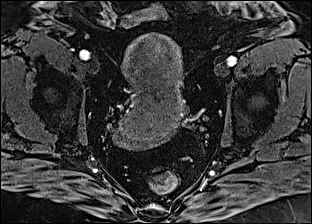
Picture 1: Post-contrast fat-suppressed T1-weighted MRI, axial slice.
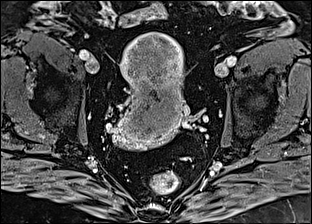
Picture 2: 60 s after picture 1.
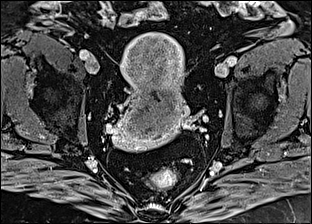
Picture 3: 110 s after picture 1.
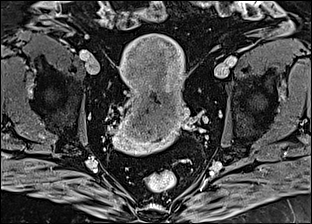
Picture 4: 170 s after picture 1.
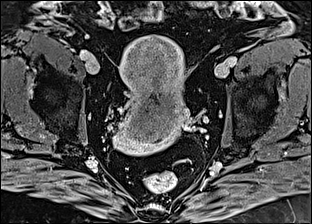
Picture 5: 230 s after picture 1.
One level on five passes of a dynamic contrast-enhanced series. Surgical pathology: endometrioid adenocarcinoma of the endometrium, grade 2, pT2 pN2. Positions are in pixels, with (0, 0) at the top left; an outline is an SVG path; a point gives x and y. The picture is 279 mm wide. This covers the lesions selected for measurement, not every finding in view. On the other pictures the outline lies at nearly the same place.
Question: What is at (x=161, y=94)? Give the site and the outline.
Answer: Tumor-bearing uterus, 110 × 61 mm; outline M165 37L175 42L183 56L184 83L179 94L187 107L186 120L180 136L160 150L144 155L127 154L119 151L114 143L121 114L133 95L122 79L121 58L127 46L140 38Z.
Compared with picture 1, the tumor-bearing uterus has a signal of 1.5× on picture 2, 1.6× on picture 3, 1.5× on picture 4 and 1.5× on picture 5.